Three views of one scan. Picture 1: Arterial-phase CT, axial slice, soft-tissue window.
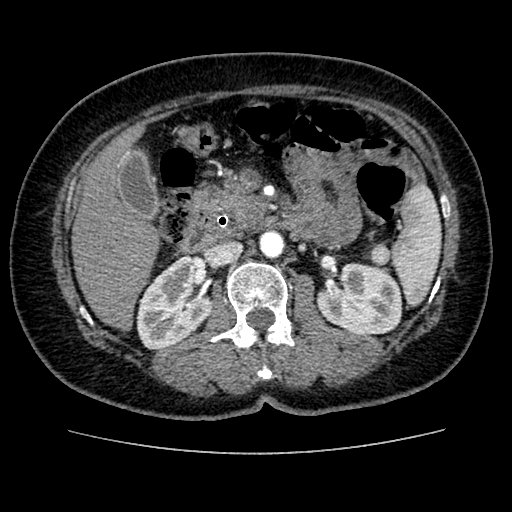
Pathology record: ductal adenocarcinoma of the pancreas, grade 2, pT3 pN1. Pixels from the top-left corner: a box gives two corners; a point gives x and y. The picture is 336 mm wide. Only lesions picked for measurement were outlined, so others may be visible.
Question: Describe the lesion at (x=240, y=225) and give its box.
Answer: Mass in the head of the pancreas, 2.3 × 2.0 cm; box x1=228 y1=207 x2=256 y2=238.
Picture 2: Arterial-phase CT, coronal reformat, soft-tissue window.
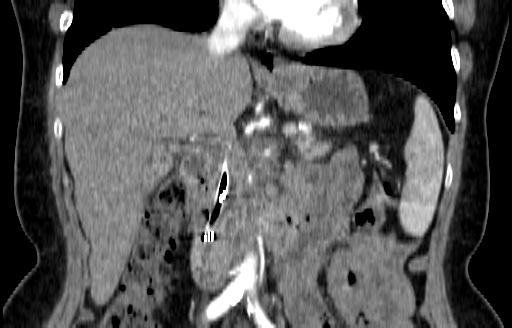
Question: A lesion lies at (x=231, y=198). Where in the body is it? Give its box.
Answer: Mass in the head of the pancreas, 4.2 × 2.3 cm; box x1=214 y1=187 x2=255 y2=243.
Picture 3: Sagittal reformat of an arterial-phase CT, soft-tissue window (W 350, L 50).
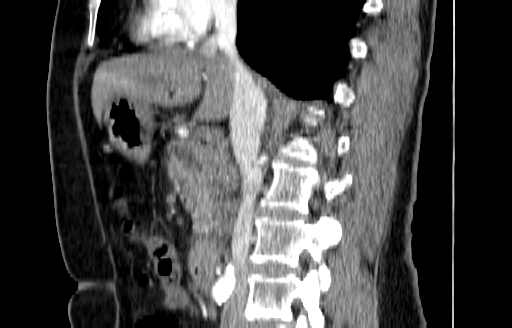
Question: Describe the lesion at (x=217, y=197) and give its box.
Answer: Mass in the head of the pancreas, 4.0 × 2.3 cm; box x1=203 y1=187 x2=239 y2=243.
Over the whole scan the mass in the head of the pancreas measures 2.3 × 2.0 cm across and 3.8 cm from top to bottom, about 9.4 mL.